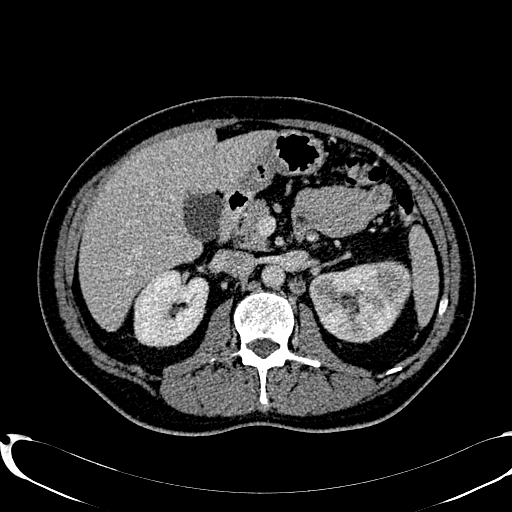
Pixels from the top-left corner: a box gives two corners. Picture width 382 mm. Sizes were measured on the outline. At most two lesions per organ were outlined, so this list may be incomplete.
[{"finding": "retroperitoneal lymph node", "details": "1.4 × 1.2 cm, about 60 HU", "box": "x1=289 y1=279 x2=306 y2=295"}]
Axial slice of a venous-phase CT, soft-tissue window (W 300, L 70).